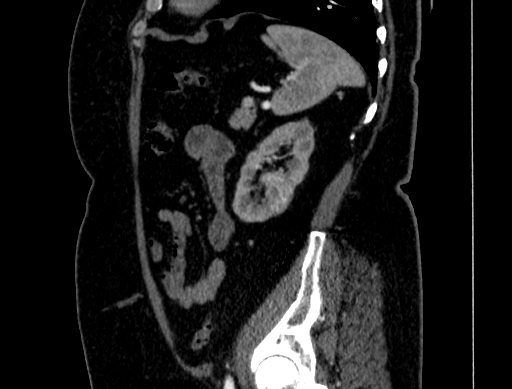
Arterial-phase CT, sagittal reformat, soft-tissue window.
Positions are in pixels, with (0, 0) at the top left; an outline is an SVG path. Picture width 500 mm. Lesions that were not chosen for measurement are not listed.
The picture shows a tumor in the left kidney, 45 × 31 mm; outline M263 172L280 174L283 177L294 183L292 191V196L285 209L281 210L283 212L280 214L271 215L268 212L265 198V183L261 181L260 177V174Z.
Pathology of the tumor in the left kidney: clear cell RCC.